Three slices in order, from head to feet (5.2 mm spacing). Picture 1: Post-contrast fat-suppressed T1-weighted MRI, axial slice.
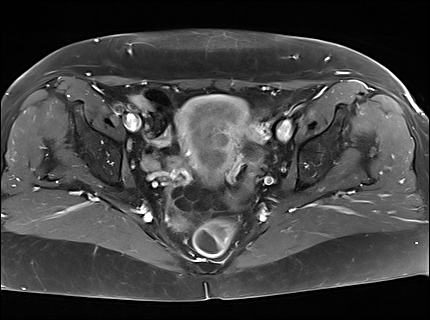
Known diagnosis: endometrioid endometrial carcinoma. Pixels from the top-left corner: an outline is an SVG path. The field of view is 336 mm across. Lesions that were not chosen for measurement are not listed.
[{"finding": "uterus with the tumor inside it", "details": "7.1 × 5.3 cm", "outline": "M218 94L236 96L248 107L247 122L227 171L217 180L206 181L193 169L179 140L178 113L183 105L197 97Z"}]
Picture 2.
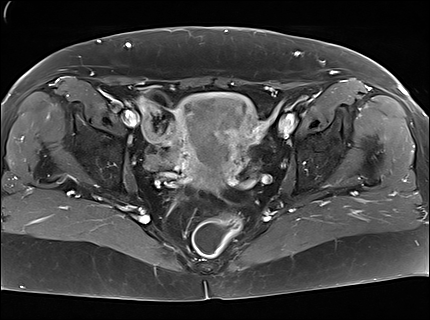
[{"finding": "uterus with the tumor inside it", "details": "7.9 cm in long axis", "outline": "M197 93H241L251 99L254 108V119L227 182L219 187L203 186L195 180L182 147L177 123L178 107L181 101Z"}]
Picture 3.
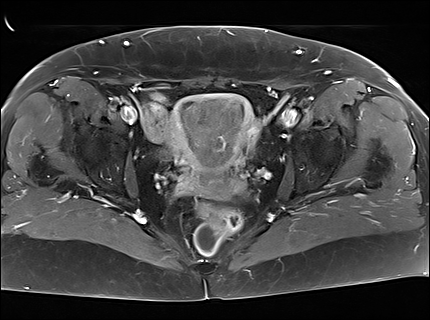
[{"finding": "uterus with the tumor inside it", "details": "6.9 × 6.4 cm", "outline": "M200 93H224L240 95L249 103L252 119L239 154L226 171L218 174L201 173L189 166L183 155L174 129L173 109L176 101L184 96Z"}]